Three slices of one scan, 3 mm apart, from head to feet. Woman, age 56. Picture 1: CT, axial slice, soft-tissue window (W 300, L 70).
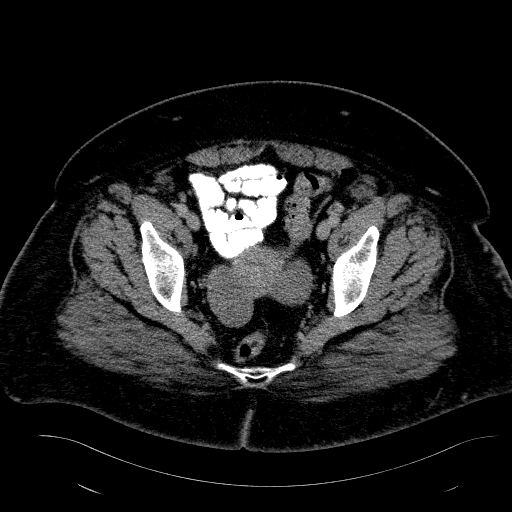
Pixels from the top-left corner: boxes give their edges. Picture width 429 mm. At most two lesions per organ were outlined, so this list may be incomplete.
Outlined region in the uterus: 1.7 × 1.4 cm, about 65 HU; box (left=254, top=261, right=271, bottom=279). A left pelvic lymph node is seen (1.1 cm in short axis, mean 55 HU); box (left=327, top=202, right=344, bottom=214).
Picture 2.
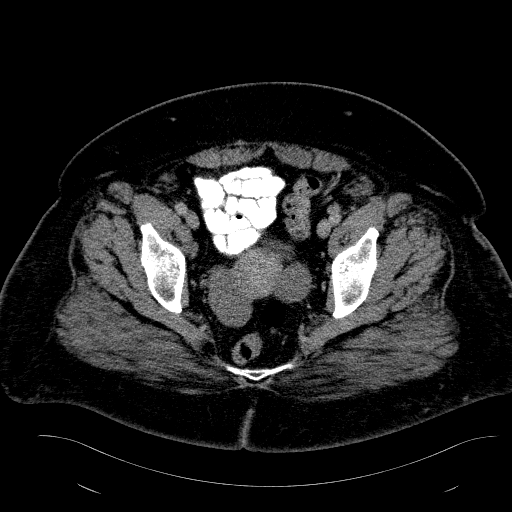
The picture shows the outlined region in the uterus, 1.7 × 1.4 cm, averaging 75 HU; box (left=255, top=262, right=271, bottom=281). Left pelvic lymph node: 1.2 × 0.9 cm, averaging 60 HU; box (left=327, top=203, right=339, bottom=213).
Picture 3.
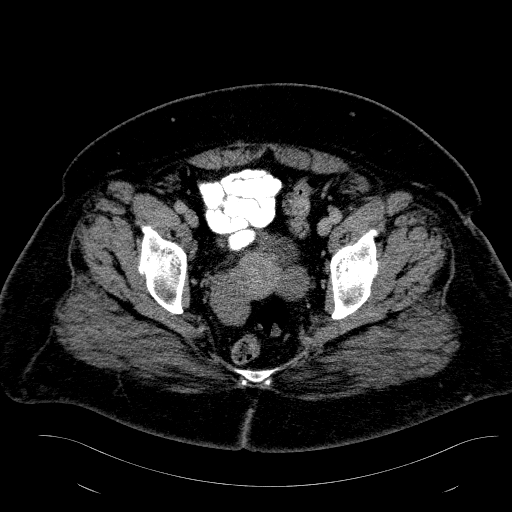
The picture shows the outlined region in the uterus, 1.5 × 1.4 cm, mean 70 HU; box (left=256, top=265, right=271, bottom=282). The picture shows the outer part of the left pelvic lymph node, 0.9 × 0.6 cm; box (left=327, top=205, right=337, bottom=211).